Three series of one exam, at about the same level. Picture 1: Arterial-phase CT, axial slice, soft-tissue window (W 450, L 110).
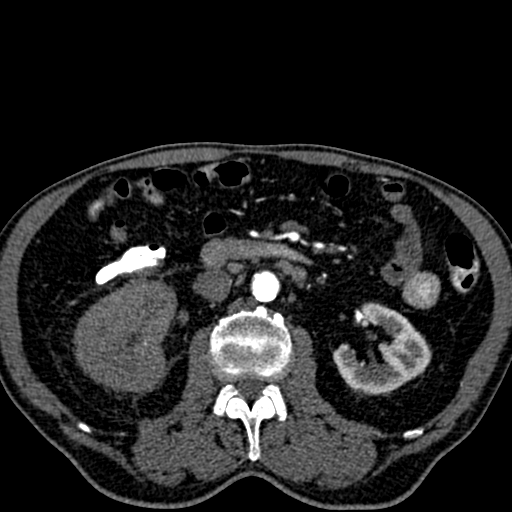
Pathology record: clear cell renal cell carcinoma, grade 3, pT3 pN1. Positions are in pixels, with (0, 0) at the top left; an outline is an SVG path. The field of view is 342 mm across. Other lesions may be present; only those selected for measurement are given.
[{"finding": "outlined region in the right kidney", "details": "8.1 × 6.9 cm, about 55 HU", "outline": "M142 280L167 283L177 294V305L161 340L167 366L163 383L146 393L119 392L99 383L85 371L77 351V332L88 309L98 300L126 284Z"}]
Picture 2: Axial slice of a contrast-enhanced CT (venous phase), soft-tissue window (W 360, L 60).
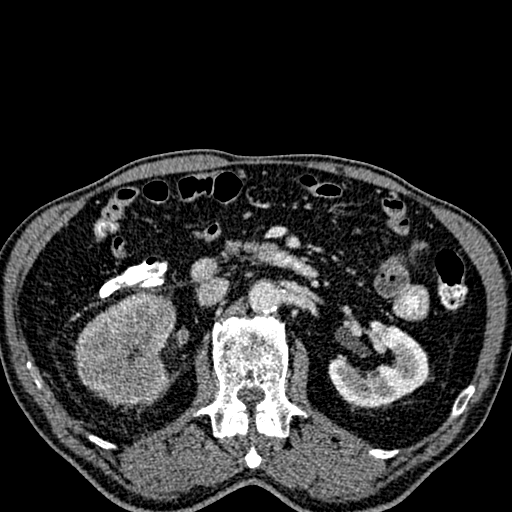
[{"finding": "outlined region in the right kidney", "details": "7.9 × 6.8 cm, mean 80 HU", "outline": "M135 294H155L169 301L175 310L174 325L158 352L167 380L165 389L156 399L147 403L132 404L109 400L88 388L79 374L75 352L79 338L87 324L111 306Z"}]
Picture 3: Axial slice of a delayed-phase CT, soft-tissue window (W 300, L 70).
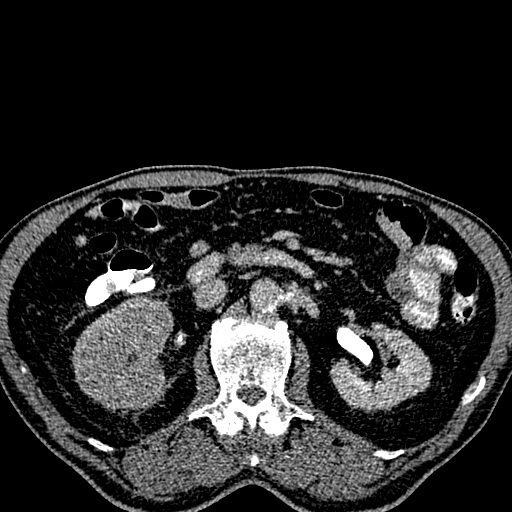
[{"finding": "outlined region in the right kidney", "details": "8.1 × 6.9 cm, mean 75 HU", "outline": "M144 297L159 300L170 307L173 316L172 327L160 357L166 384L164 396L151 407L138 410H119L99 403L85 393L76 379L73 356L78 338L93 320L129 299Z"}]
The outlined region in the right kidney measures 55 HU on picture 1 (arterial phase), 80 HU on picture 2 (venous phase) and 75 HU on picture 3 (delayed phase).